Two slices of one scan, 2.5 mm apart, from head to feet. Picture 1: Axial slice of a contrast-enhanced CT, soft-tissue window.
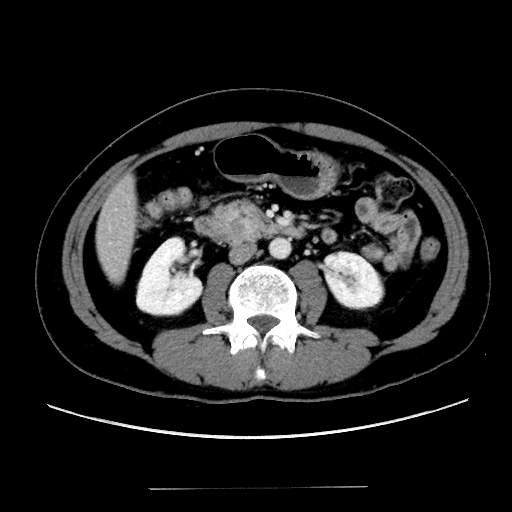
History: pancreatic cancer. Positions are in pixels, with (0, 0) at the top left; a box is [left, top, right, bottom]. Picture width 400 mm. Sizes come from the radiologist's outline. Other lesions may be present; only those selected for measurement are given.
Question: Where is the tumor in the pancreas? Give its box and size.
Answer: Box [229, 217, 244, 233], 14 mm in long axis.
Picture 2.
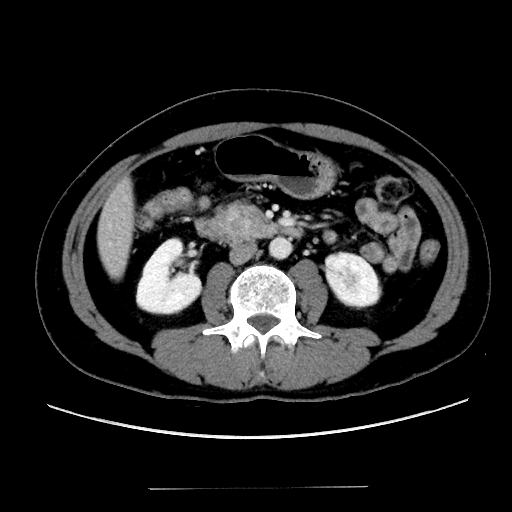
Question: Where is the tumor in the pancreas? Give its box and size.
Answer: Box [229, 218, 245, 231], 14 × 11 mm.